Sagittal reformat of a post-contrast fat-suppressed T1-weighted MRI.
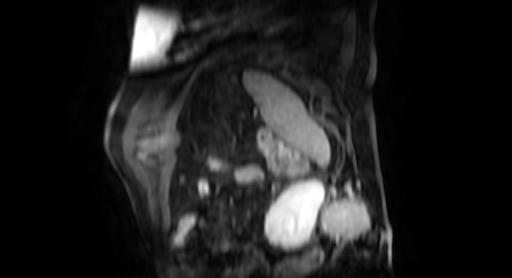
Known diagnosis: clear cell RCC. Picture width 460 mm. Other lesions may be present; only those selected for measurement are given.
The picture shows a mass in the posterior abdominal wall, 44 × 35 mm.